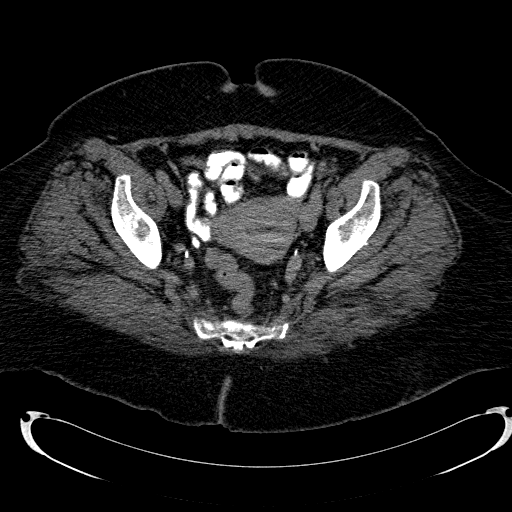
Picture 1: CT, axial slice, soft-tissue window (W 400, L 90).
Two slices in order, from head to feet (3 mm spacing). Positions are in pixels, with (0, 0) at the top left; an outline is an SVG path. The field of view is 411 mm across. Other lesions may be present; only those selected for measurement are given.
Measured lesion:
- Tumor in the uterus: 3.4 × 1.2 cm; outline M251 222H279L285 226V230L281 235L263 233L250 236L245 234L244 228Z
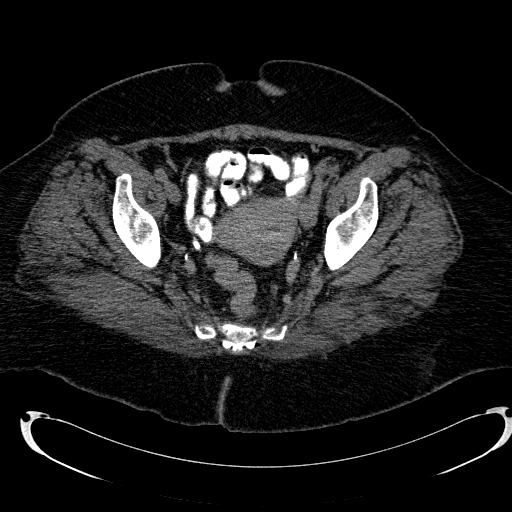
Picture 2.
- Edge of the tumor in the uterus: 1.8 × 0.7 cm; outline M272 223L280 224L283 228L281 232L271 230L261 231V227L263 224Z
Pathology of the tumor in the uterus: endometrioid adenocarcinoma of the endometrium.